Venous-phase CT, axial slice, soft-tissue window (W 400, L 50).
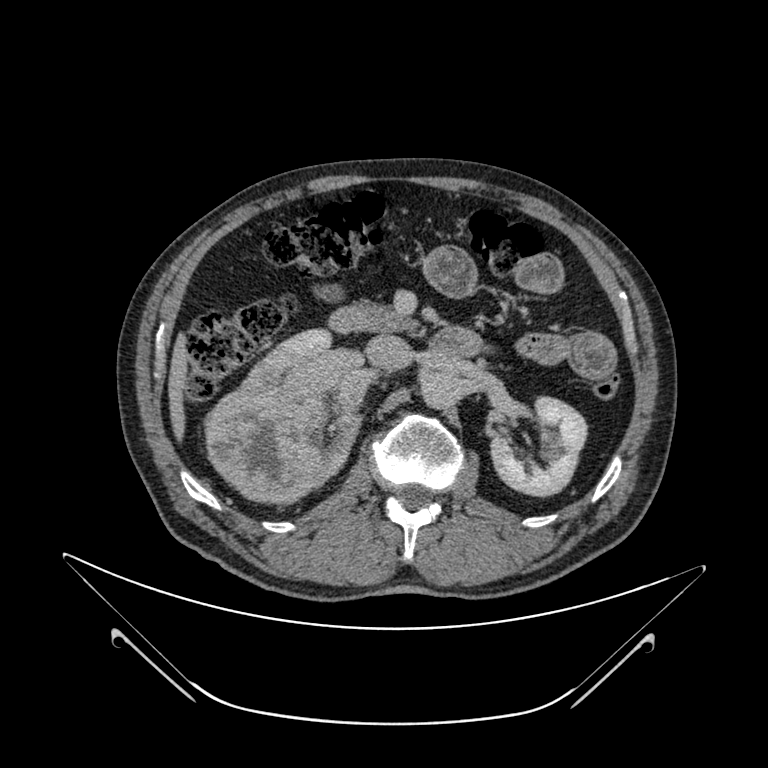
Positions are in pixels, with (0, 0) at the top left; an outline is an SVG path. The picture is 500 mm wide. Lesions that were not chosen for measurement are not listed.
[{"finding": "outlined region in the right kidney", "details": "11.9 × 8.5 cm, mean 70 HU", "outline": "M309 341L327 350L350 349L354 365L367 373V381L357 406L359 423L347 455L337 470L314 489L283 505L252 501L221 479L213 468L205 445L204 423L208 411L221 399L241 387L250 371L263 356L284 343Z"}, {"finding": "left renal lesion", "details": "2.4 cm in long axis, averaging 45 HU", "outline": "M546 427H554L561 431L562 436L564 450L563 455L561 459L554 463H549L542 460L539 452V436L541 431Z"}]